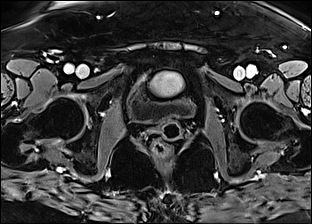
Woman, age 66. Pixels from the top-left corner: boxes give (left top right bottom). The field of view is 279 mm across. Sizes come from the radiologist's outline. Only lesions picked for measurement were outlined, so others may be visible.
FINDINGS: Outer part of the uterus: 33 mm in long axis; box (148 70 184 96).
Fat-suppressed T1-weighted MRI, axial slice.